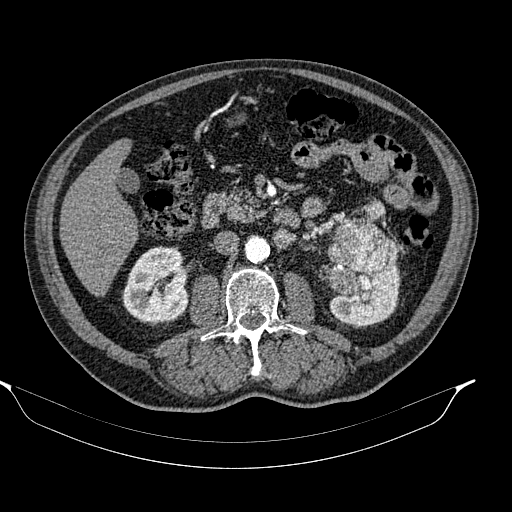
Picture 1: Contrast-enhanced CT (arterial phase), axial slice, soft-tissue window (W 400, L 40).
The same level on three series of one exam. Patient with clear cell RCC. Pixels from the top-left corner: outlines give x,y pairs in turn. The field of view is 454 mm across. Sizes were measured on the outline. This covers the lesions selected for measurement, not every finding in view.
- Left renal mass: 6.9 × 6.1 cm, mean 95 HU; outline (372,201,379,201,384,206,384,213,376,219,375,224,396,251,394,266,389,270,376,274,360,272,330,261,327,251,332,231,345,219,362,216,365,205)
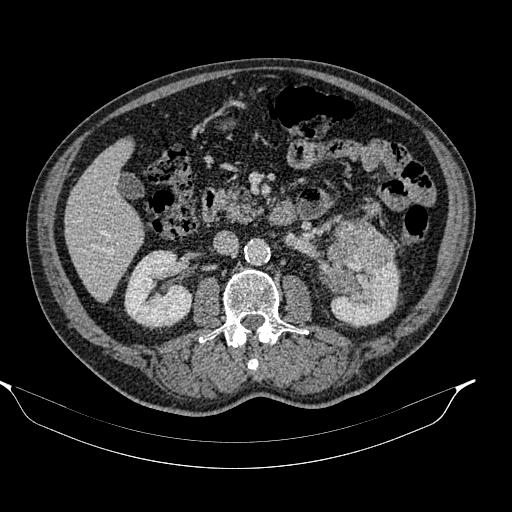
Picture 2: Contrast-enhanced CT (venous phase), axial slice, soft-tissue window (W 400, L 40).
- Left renal mass: 8.7 × 5.7 cm, mean 70 HU; outline (377,202,380,212,374,216,371,224,392,245,393,257,380,268,355,271,356,291,338,291,328,278,332,264,327,255,335,240,336,227,342,221,362,217,366,203)
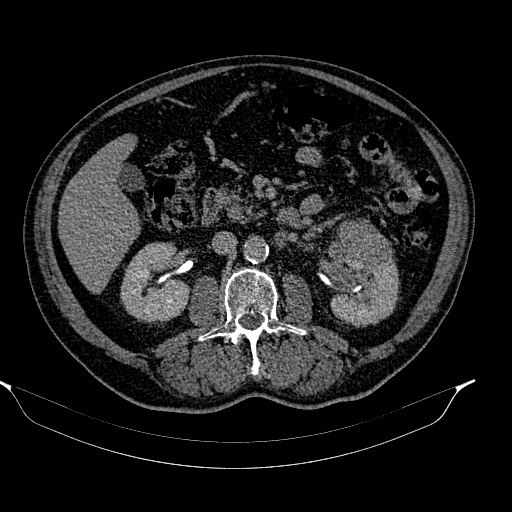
Picture 3: Axial slice of a contrast-enhanced CT, soft-tissue window (W 400, L 90).
| Finding | Details | Position |
|---|---|---|
| Retroperitoneal lymph node | 1.5 cm in short axis, mean 35 HU | outline (279,229,282,229,287,232,288,238,287,245,282,247,276,247,273,243,273,235,276,230) |
| Left renal mass | 6.4 × 5.3 cm, about 55 HU | outline (364,219,388,239,391,253,389,259,373,269,363,282,356,286,343,287,331,276,330,248,342,221) |
The left renal mass measures 95 HU on picture 1 (arterial phase), 70 HU on picture 2 (venous phase) and 55 HU on picture 3.